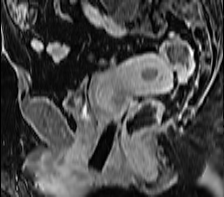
Post-contrast fat-suppressed T1-weighted MRI, sagittal reformat.
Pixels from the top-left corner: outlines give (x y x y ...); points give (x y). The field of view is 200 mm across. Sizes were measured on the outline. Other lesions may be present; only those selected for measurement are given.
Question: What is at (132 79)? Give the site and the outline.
Answer: Uterus with the tumor inside it, 8.2 × 4.3 cm; outline (145 54 155 54 154 57 169 63 173 84 166 93 130 96 126 106 118 115 93 113 88 92 92 74 107 72 128 58).
The tumor in the uterus proved to be endometrioid endometrial carcinoma.